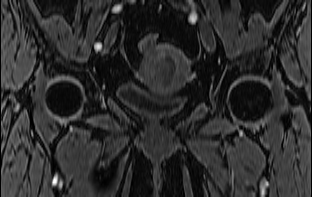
Post-contrast fat-suppressed T1-weighted MRI, coronal reformat.
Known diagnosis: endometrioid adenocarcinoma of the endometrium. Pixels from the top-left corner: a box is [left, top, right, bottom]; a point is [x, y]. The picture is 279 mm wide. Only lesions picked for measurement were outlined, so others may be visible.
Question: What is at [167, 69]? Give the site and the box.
Answer: Uterus with the tumor inside it, 50 × 44 mm; box [136, 43, 190, 95].